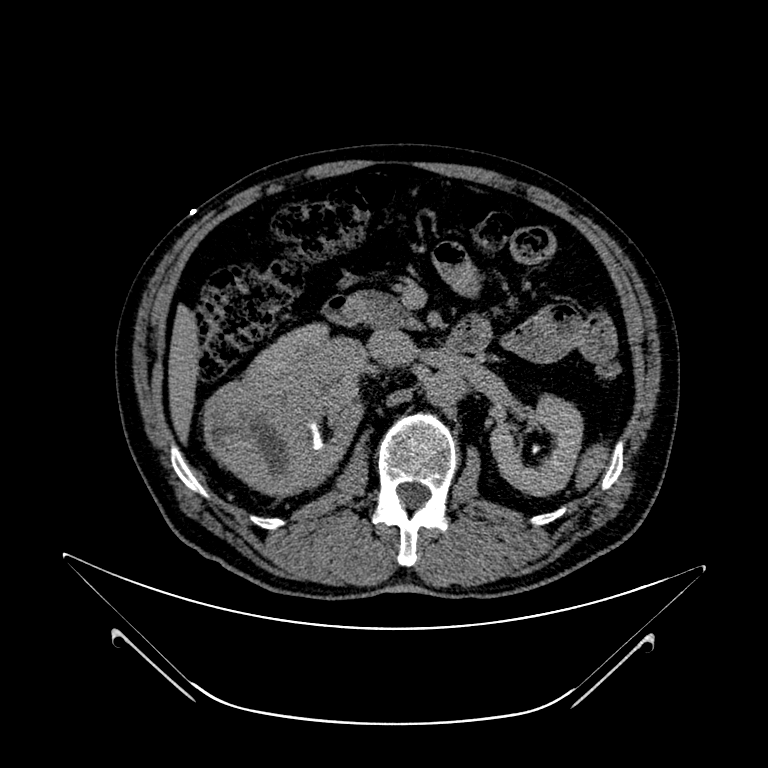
Picture 1: Axial slice of a contrast-enhanced CT (delayed phase), soft-tissue window (W 300, L 70), mean of 3 thin slices.
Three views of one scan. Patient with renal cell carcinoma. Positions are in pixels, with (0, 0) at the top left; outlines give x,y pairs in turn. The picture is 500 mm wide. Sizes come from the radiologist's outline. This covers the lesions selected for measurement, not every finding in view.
Outlined region in the right kidney: 120 × 90 mm; outline (348,338,357,341,363,345,367,356,366,369,355,388,361,400,361,414,343,457,334,472,322,483,289,497,271,497,252,488,232,473,214,453,206,437,203,421,204,406,216,391,239,379,265,348,285,339).
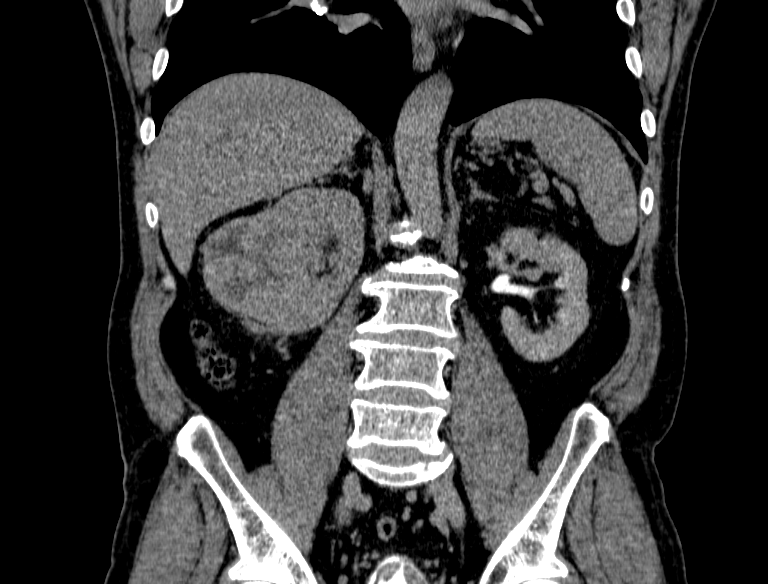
Picture 2: Coronal reformat of a contrast-enhanced CT (delayed phase), soft-tissue window.
The picture shows the outlined region in the right kidney, 114 × 86 mm; outline (301,187,328,187,349,192,360,203,364,215,365,233,362,238,365,243,336,308,326,317,323,323,308,331,291,335,292,337,272,336,226,311,208,291,202,246,214,229,234,218,261,211).
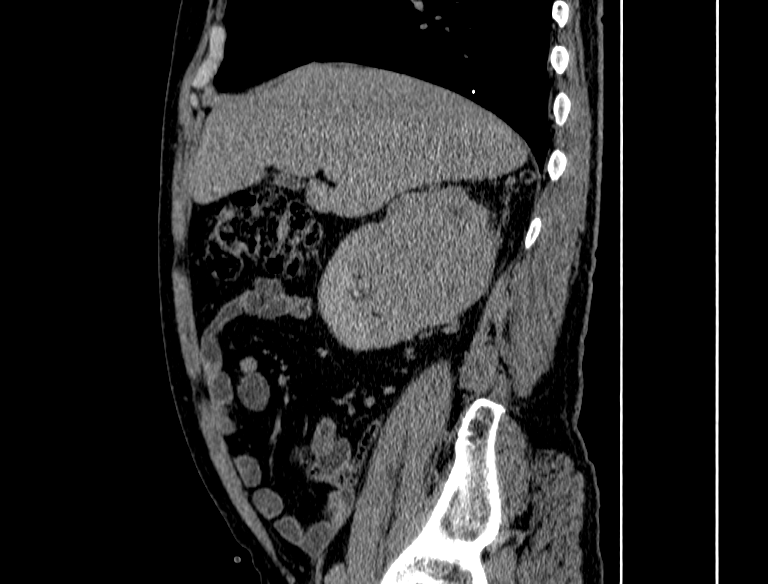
Picture 3: Delayed-phase CT, sagittal reformat, soft-tissue window.
The outlined region in the right kidney is seen (115 mm in long axis); outline (463,186,464,191,472,199,488,207,488,225,497,235,493,242,497,250,496,258,483,295,451,319,419,332,415,337,400,342,392,342,372,337,365,323,376,317,376,304,371,303,371,298,364,294,356,278,352,277,335,253,339,243,363,224,378,223,383,219,392,200,401,195,437,187).
Whole outlined region in the right kidney: 121 × 90 mm across and 105 mm from top to bottom; volume about 460 mL.